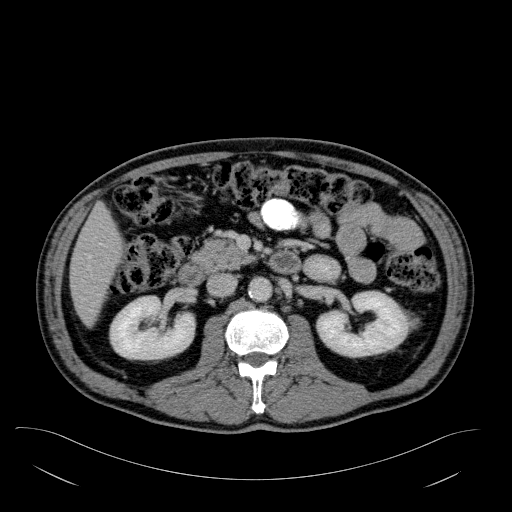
Picture 1: CT, axial slice, soft-tissue window (W 360, L 60).
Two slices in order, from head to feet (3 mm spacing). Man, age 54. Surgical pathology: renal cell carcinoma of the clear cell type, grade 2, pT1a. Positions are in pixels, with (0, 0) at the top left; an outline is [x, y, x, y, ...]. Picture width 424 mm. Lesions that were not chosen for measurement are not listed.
The picture shows the edge of the mass in the left kidney, 1.1 cm in long axis; outline [412, 317, 417, 317, 420, 320, 420, 325, 416, 328, 410, 328, 407, 323, 408, 319].
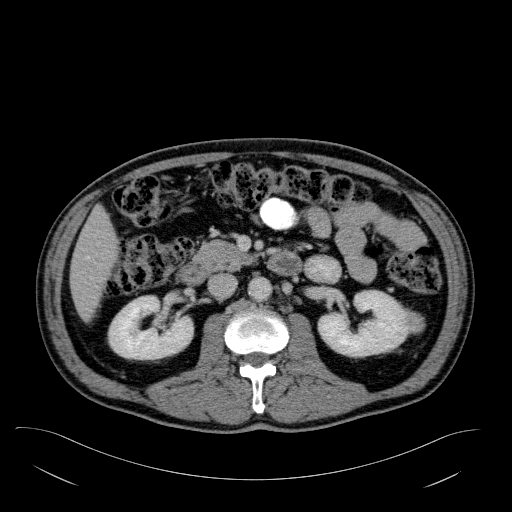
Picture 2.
A mass in the left kidney is seen (2.4 × 1.7 cm, mean 85 HU); outline [406, 312, 416, 312, 422, 316, 425, 322, 425, 327, 423, 331, 418, 333, 410, 332, 399, 325, 398, 321, 398, 317].